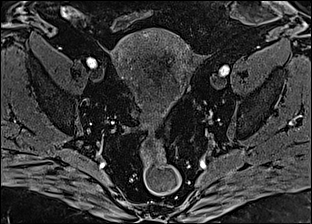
Picture 1: Axial slice of a post-contrast fat-suppressed T1-weighted MRI.
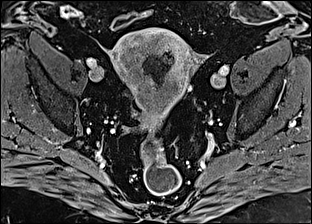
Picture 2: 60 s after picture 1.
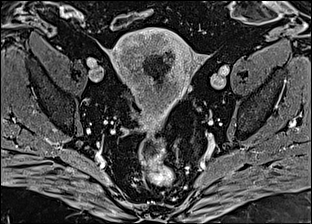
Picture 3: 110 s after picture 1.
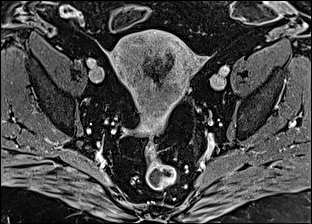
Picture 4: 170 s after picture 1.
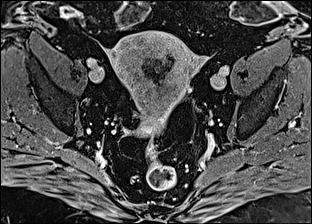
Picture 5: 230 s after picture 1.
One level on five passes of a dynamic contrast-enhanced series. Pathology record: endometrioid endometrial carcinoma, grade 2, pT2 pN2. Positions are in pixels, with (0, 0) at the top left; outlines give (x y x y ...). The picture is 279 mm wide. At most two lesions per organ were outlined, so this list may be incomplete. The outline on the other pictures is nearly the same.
FINDINGS: Tumor-bearing uterus: 9.8 cm in long axis; outline (146 31 163 31 181 39 187 46 193 64 192 75 184 95 169 116 163 134 155 137 140 137 134 135 134 131 140 123 140 113 129 92 114 72 110 61 110 51 120 39 134 33).
Signal of the tumor-bearing uterus, relative to picture 1: 1.6× on picture 2, 1.7× on picture 3, 1.7× on picture 4 and 1.6× on picture 5.